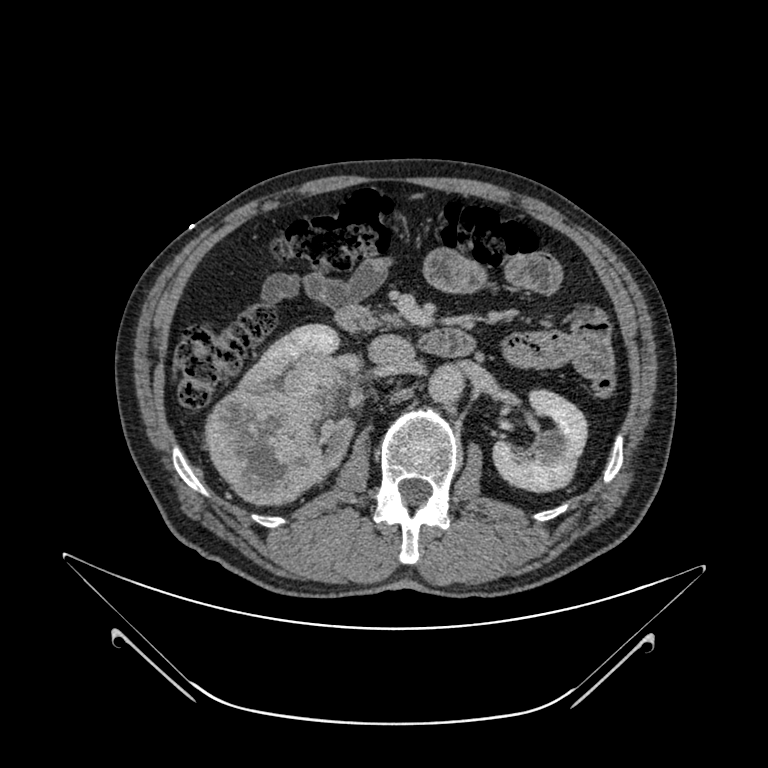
Axial slice of a venous-phase CT, soft-tissue window (W 400, L 50).
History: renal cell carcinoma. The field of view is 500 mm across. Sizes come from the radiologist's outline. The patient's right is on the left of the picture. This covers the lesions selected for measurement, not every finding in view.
| Finding | Details |
|---|---|
| Outlined region in the right kidney | 106 × 84 mm, averaging 70 HU |
| Lesion in the left kidney | 28 × 25 mm, mean 50 HU |